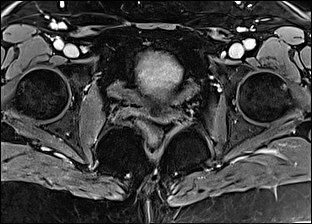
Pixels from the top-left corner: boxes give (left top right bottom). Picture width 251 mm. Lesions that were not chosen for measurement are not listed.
- Outer part of the uterus: 4.1 × 3.6 cm; box (137 50 181 99)
Post-contrast fat-suppressed T1-weighted MRI, axial slice.